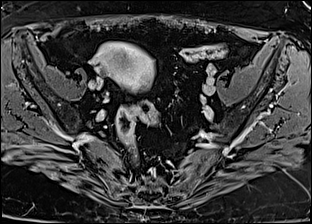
Picture 1: Post-contrast fat-suppressed T1-weighted MRI, axial slice.
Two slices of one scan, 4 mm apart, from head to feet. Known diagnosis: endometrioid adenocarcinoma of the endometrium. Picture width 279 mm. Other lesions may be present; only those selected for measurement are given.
- Edge of the uterus: 57 mm in long axis
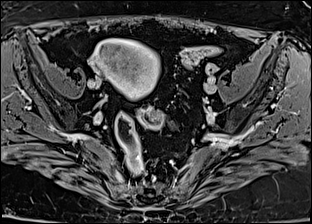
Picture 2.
- Uterus: 66 mm in long axis